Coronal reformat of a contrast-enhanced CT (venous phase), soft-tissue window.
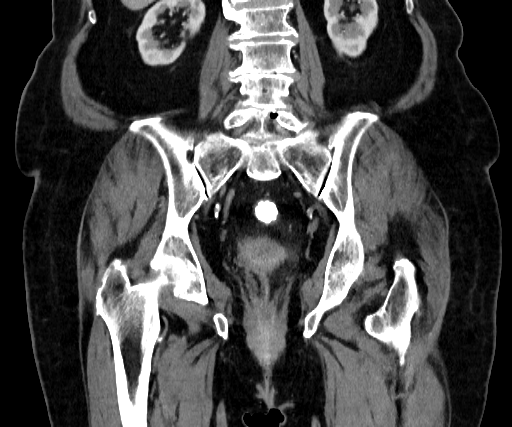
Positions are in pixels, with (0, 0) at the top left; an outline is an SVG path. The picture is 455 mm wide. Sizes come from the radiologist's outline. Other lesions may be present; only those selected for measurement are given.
FINDINGS: Tumor-bearing uterus: 5.2 cm in long axis; outline M260 236L274 240L286 250L295 251L290 253L287 259L266 275L268 281H262L260 275L256 272L252 275L254 281H249L238 259L242 248Z.
IMPRESSION: Tissue diagnosis of the tumor in the uterus: endometrial carcinoma, endometrioid type.